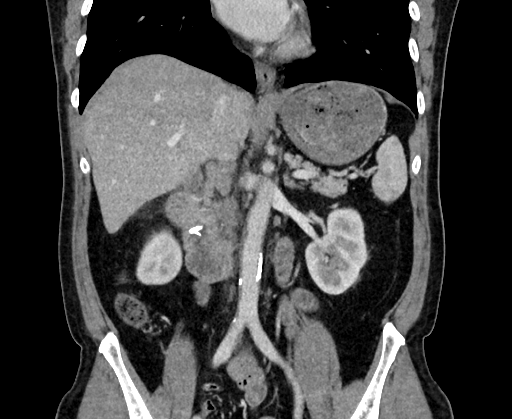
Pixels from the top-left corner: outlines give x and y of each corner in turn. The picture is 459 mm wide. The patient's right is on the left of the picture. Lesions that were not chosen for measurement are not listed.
The picture shows a mass in the head of the pancreas, 24 mm in long axis, about 50 HU; <outline>224 200 233 200 238 203 234 206 236 212 233 220 230 222 224 222 224 221 214 215 213 205</outline>.
The mass in the head of the pancreas proved to be ductal adenocarcinoma of the pancreas.
Contrast-enhanced CT, coronal reformat, soft-tissue window (W 350, L 50).